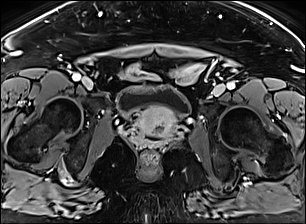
TECHNIQUE: Post-contrast fat-suppressed T1-weighted MRI, axial slice.
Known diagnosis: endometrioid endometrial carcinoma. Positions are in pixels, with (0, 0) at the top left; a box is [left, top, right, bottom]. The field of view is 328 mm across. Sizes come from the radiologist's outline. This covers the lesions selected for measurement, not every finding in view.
FINDINGS: Edge of the uterine tumor: 27 mm in long axis; box [145, 114, 169, 135].